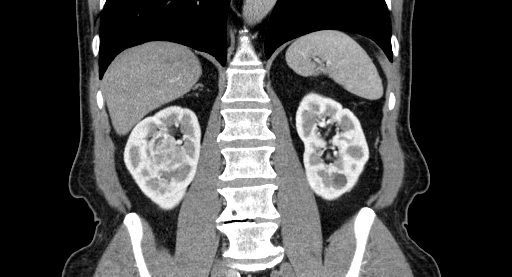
TECHNIQUE: Contrast-enhanced CT, coronal reformat, soft-tissue window (W 350, L 50).
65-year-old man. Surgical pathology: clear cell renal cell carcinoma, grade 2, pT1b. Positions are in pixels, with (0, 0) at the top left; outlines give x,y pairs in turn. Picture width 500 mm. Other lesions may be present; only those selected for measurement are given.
FINDINGS: A mass in the right kidney is seen (44 × 34 mm); outline (160,131,172,136,182,147,183,153,187,155,189,159,189,162,171,172,165,172,155,167,152,161,152,154,149,149,149,143,152,137).